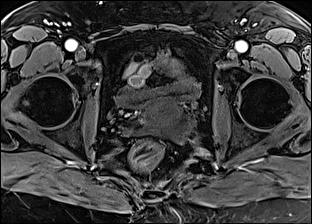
Picture 1: Post-contrast fat-suppressed T1-weighted MRI, axial slice.
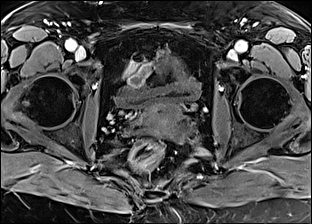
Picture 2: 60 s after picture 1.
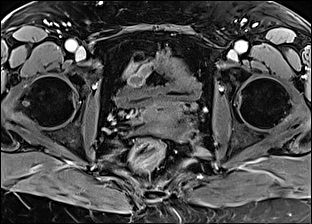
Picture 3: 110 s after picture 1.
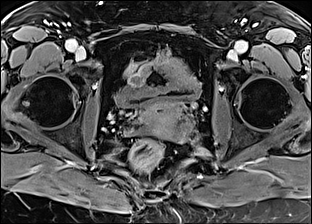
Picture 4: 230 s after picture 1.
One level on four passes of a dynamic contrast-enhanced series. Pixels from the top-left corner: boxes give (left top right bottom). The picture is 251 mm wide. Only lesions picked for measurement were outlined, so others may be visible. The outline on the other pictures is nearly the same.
[{"finding": "uterus", "details": "3.2 cm in long axis", "box": "(142 102 180 138)"}]
Signal of the uterus, relative to picture 1: 1.6× on picture 2, 1.7× on picture 3 and 1.9× on picture 4.